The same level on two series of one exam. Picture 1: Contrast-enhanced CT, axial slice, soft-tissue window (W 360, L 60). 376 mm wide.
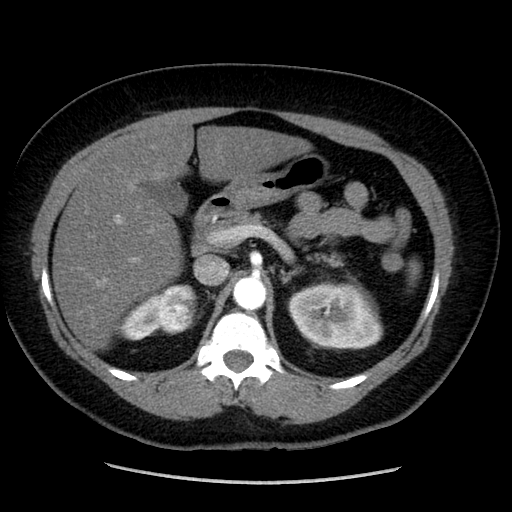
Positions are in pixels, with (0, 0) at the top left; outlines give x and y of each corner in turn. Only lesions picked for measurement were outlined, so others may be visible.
The picture shows a mass in the right kidney, 4.1 × 3.2 cm, averaging 130 HU; <outline>181 283 187 284 196 295 197 313 185 332 177 335 167 335 161 330 156 319 156 300 165 289</outline>.
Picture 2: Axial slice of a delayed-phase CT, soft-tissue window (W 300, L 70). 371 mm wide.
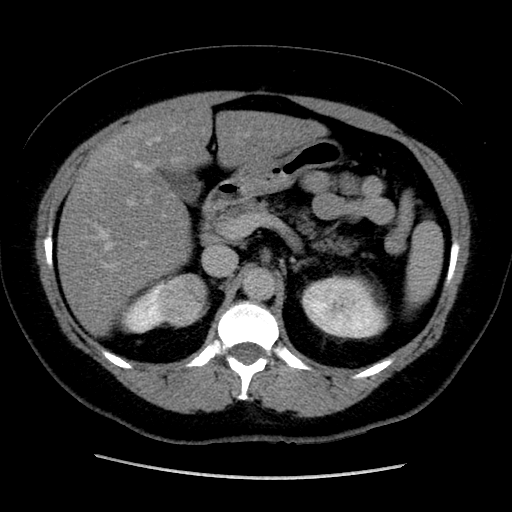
Mass in the right kidney: 4.1 × 3.6 cm, mean 95 HU; <outline>196 274 203 279 208 291 206 310 202 317 192 323 171 324 160 312 159 300 162 289 168 280 176 276</outline>.
The mass in the right kidney measures 130 HU on picture 1 and 95 HU on picture 2 (delayed phase).